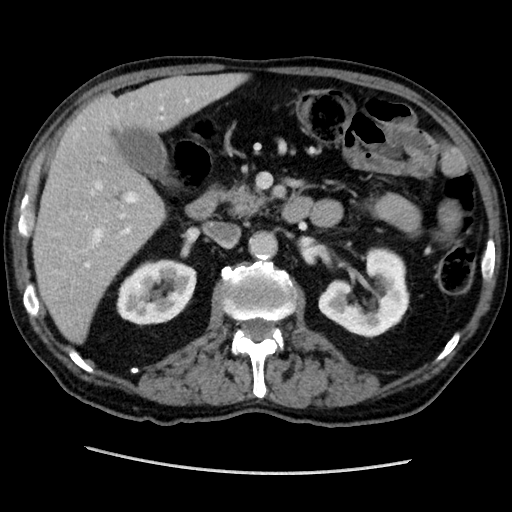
Picture 1: Axial slice of a contrast-enhanced CT, soft-tissue window.
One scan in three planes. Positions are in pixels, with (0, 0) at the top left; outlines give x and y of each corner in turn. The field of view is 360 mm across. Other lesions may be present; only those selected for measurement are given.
FINDINGS: A pancreatic mass is seen (31 × 24 mm); <outline>245 186 252 192 252 187 256 187 260 188 270 199 248 217 239 218 233 217 229 213 227 191 232 187</outline>.
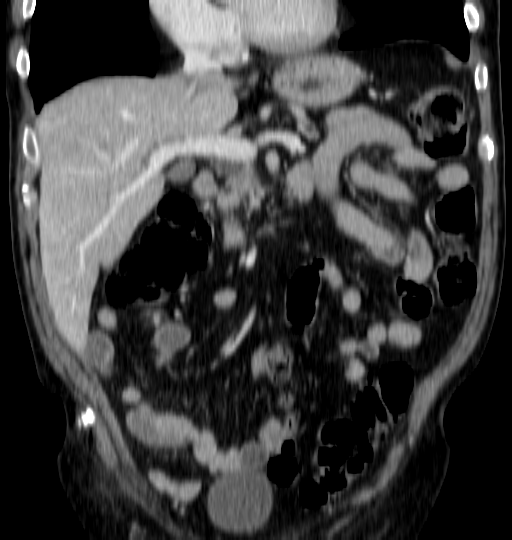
Picture 2: Contrast-enhanced CT, coronal reformat, soft-tissue window (W 360, L 60).
FINDINGS: The picture shows a pancreatic mass, 31 mm in long axis; <outline>231 178 257 178 261 187 269 190 260 194 226 193 230 186 229 182</outline>.
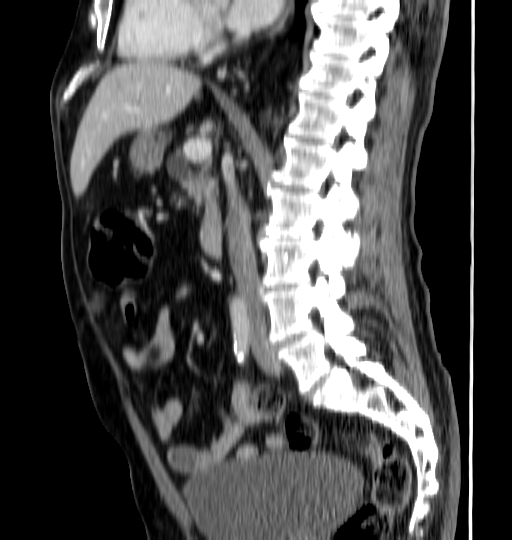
Picture 3: Contrast-enhanced CT, sagittal reformat, soft-tissue window (W 360, L 60).
FINDINGS: A pancreatic mass is seen (26 mm in long axis); <outline>189 178 210 178 218 190 215 194 189 194 183 187 183 183</outline>.
In three dimensions the pancreatic mass is 31 × 24 mm across and 12 mm from top to bottom, with a volume near 5.1 mL.